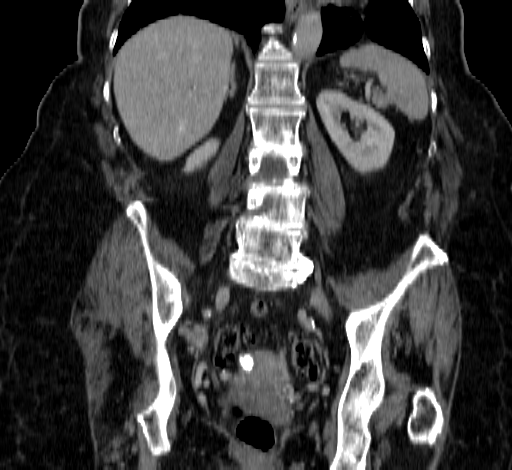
Coronal reformat of a contrast-enhanced CT, soft-tissue window (W 400, L 90).
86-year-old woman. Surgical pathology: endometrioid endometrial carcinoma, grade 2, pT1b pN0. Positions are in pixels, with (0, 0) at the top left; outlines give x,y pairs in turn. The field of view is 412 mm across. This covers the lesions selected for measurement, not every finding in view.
The uterus with the tumor inside it is seen (7.0 × 4.7 cm, about 80 HU); outline (243,351,269,351,280,355,287,362,293,382,282,384,279,389,287,405,291,408,292,420,289,424,277,427,266,418,248,412,245,403,238,399,238,392,229,381,238,375,238,358).